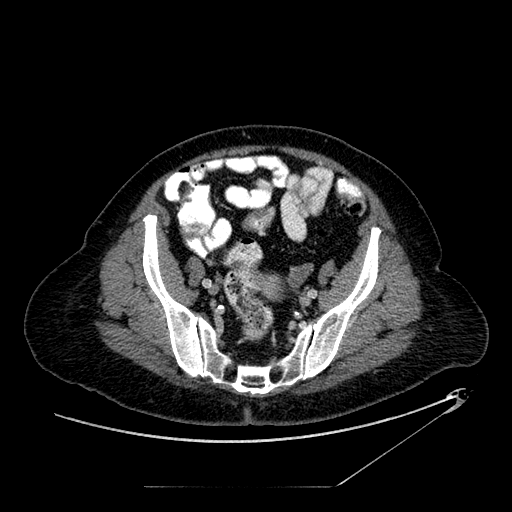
Picture 1: Contrast-enhanced CT, axial slice, soft-tissue window (W 400, L 90).
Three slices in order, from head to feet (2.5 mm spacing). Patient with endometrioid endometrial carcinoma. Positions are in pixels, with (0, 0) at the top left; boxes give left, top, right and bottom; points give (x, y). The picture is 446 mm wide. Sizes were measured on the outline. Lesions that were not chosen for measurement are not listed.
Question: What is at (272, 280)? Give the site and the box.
Answer: Edge of the uterus, 26 × 20 mm; <box>258 275 283 299</box>.
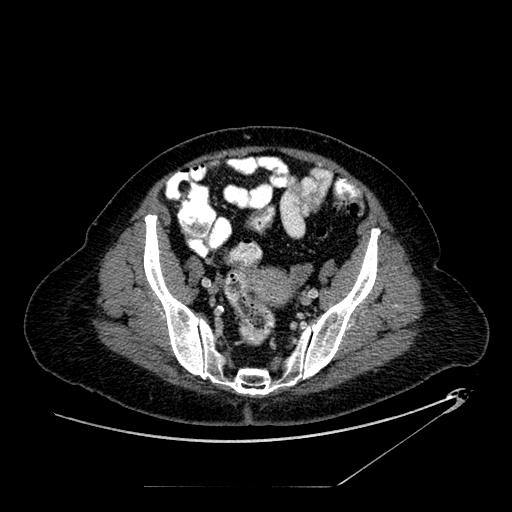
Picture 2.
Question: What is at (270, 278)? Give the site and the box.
Answer: Edge of the uterus, 40 × 30 mm; <box>249 269 290 305</box>.
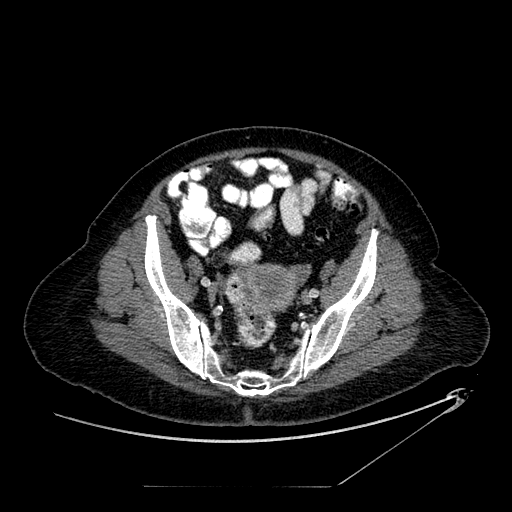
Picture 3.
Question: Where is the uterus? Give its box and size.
Answer: <box>245 265 296 311</box>, 48 mm in long axis.